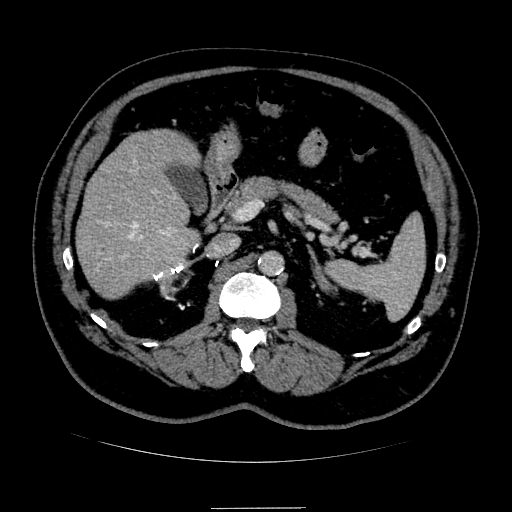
Picture 1: Contrast-enhanced CT, axial slice, soft-tissue window (W 300, L 70).
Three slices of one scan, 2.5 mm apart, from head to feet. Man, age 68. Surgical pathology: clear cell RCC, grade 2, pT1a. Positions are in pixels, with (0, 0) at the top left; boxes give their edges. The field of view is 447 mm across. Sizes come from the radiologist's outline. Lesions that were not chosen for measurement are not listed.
FINDINGS: The outer part of the region outlined for the tumor in the right kidney is seen; box (left=160, top=285, right=169, bottom=295).
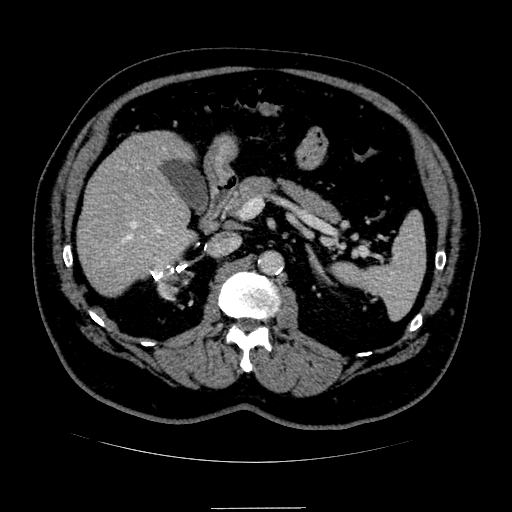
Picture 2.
FINDINGS: Outer part of the region outlined for the tumor in the right kidney: box (left=158, top=283, right=173, bottom=298).
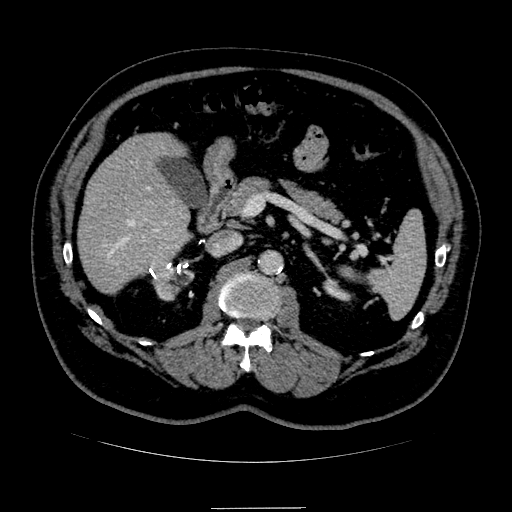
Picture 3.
FINDINGS: The region outlined for the tumor in the right kidney is seen; box (left=155, top=270, right=173, bottom=300).